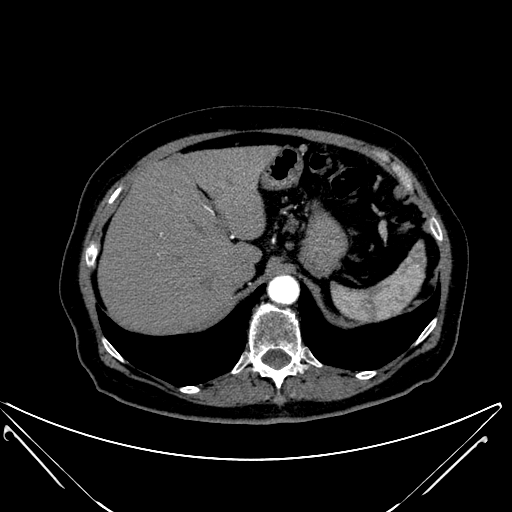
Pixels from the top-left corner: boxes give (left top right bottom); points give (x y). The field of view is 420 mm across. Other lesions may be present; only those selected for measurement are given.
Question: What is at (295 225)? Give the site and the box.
Answer: Perigastric lymph node, 1.2 × 0.9 cm, averaging 20 HU; box (287 219 298 232).
Contrast-enhanced CT, axial slice, soft-tissue window (W 300, L 70).